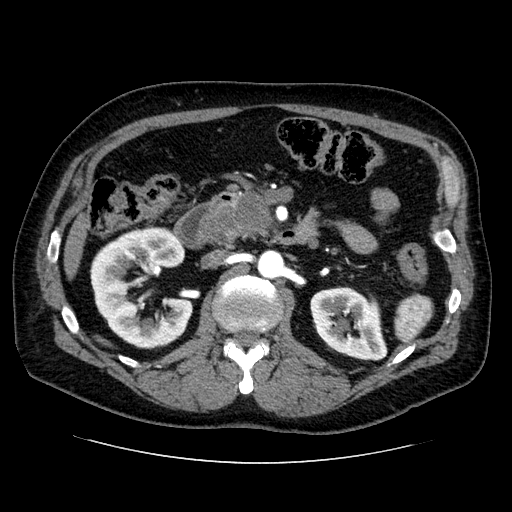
Picture 1: Arterial-phase CT, axial slice, soft-tissue window (W 350, L 50).
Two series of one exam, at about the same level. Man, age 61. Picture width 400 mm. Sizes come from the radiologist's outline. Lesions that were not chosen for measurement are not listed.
- Tumor in the head of the pancreas: 44 × 28 mm, mean 45 HU
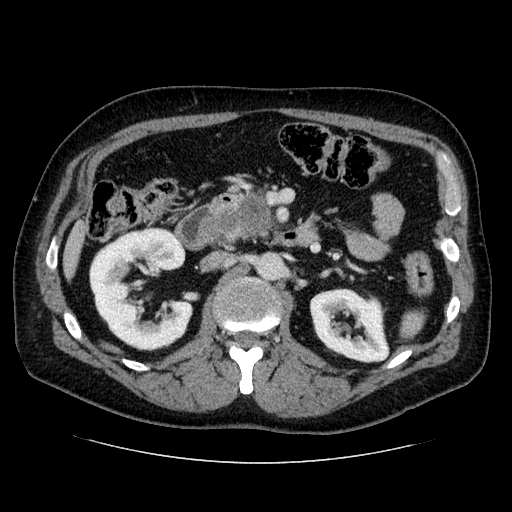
Picture 2: Axial slice of a venous-phase CT, soft-tissue window (W 350, L 50).
- Tumor in the head of the pancreas: 44 × 32 mm, mean 50 HU
Mean attenuation of the tumor in the head of the pancreas: 45 HU on picture 1 (arterial phase) and 50 HU on picture 2 (venous phase).
Pathology of the tumor in the head of the pancreas: ductal adenocarcinoma of the pancreas.